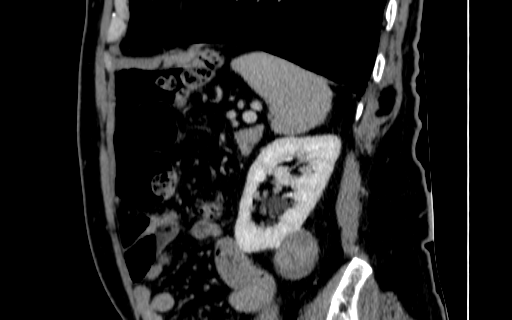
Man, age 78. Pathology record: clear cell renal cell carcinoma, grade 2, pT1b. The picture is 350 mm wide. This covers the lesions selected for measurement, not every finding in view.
Measured lesion:
- Left renal mass: 37 × 29 mm, mean 60 HU
Contrast-enhanced CT, sagittal reformat, soft-tissue window (W 300, L 70).